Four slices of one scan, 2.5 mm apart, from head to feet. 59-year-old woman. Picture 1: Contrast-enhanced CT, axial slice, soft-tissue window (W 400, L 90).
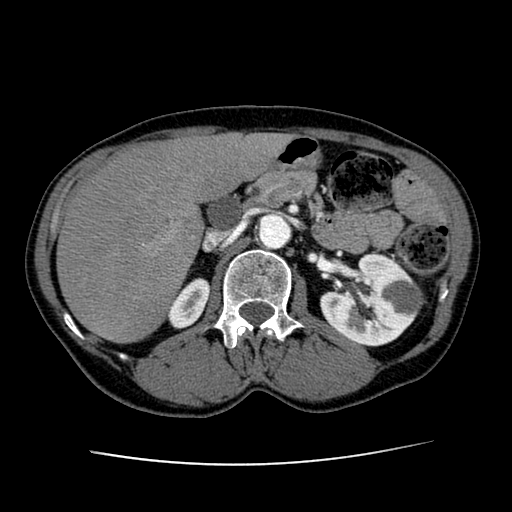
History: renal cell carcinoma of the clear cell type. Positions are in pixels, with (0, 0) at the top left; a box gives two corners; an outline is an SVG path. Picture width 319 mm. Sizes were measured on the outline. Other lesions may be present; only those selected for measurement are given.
[{"finding": "left renal mass", "details": "27 × 22 mm, about 50 HU", "outline": "M397 279H405L414 282L420 289L422 295V304L420 309L412 314L403 315L395 313L391 305L381 295L382 289L387 282Z"}]
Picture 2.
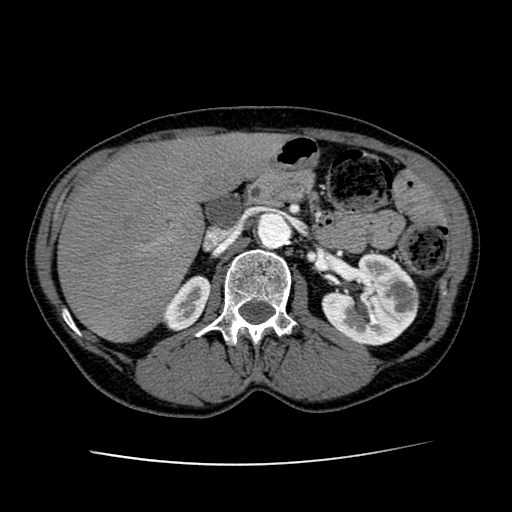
[{"finding": "outer part of the left renal mass", "details": "22 mm in long axis", "outline": "M396 280H402L410 284L414 289L416 295V303L415 306L409 312L403 313L396 312L393 303L386 298L384 293L388 283Z"}]
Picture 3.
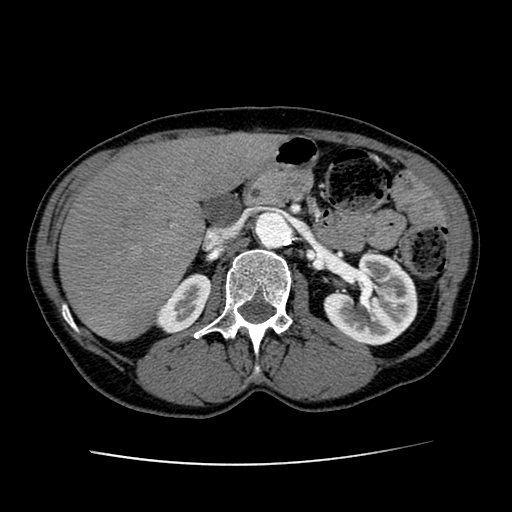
[{"finding": "edge of the left renal mass (part 1 of 2)", "details": "10 mm in long axis", "outline": "M400 283L406 287L407 291L405 297L399 298L394 295L395 284Z"}, {"finding": "edge of the left renal mass (part 2 of 2)", "details": "7 × 6 mm", "box": "x1=396 y1=301 x2=406 y2=310"}]
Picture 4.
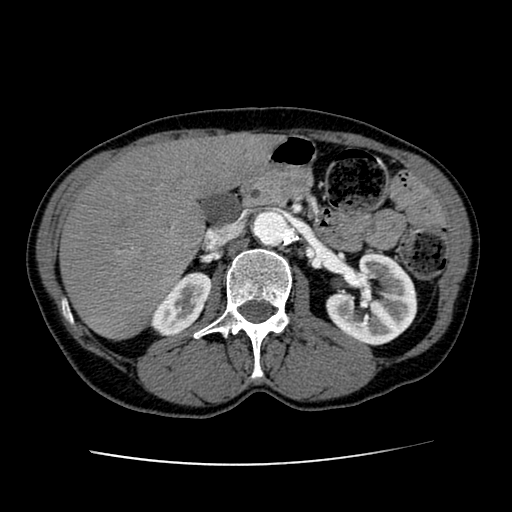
[{"finding": "outer part of the left renal mass", "details": "5 × 4 mm", "box": "x1=398 y1=289 x2=404 y2=295"}]